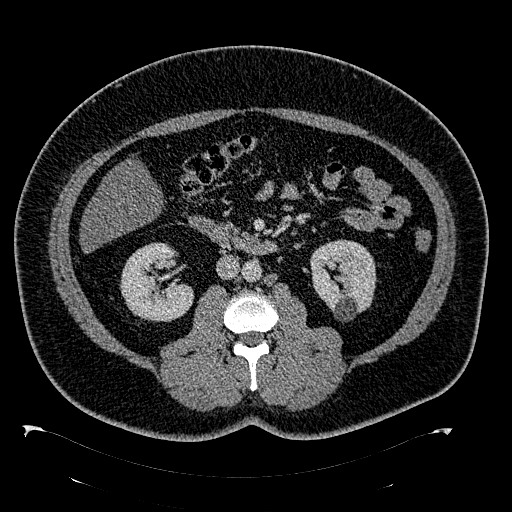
TECHNIQUE: Contrast-enhanced CT (venous phase), axial slice, soft-tissue window (W 350, L 50), mean of 3 thin slices.
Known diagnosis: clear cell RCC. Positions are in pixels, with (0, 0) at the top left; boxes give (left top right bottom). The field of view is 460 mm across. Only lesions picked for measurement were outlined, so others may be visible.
FINDINGS: The edge of the tumor in the left kidney is seen (1.8 cm in long axis); box (339 257 357 275).